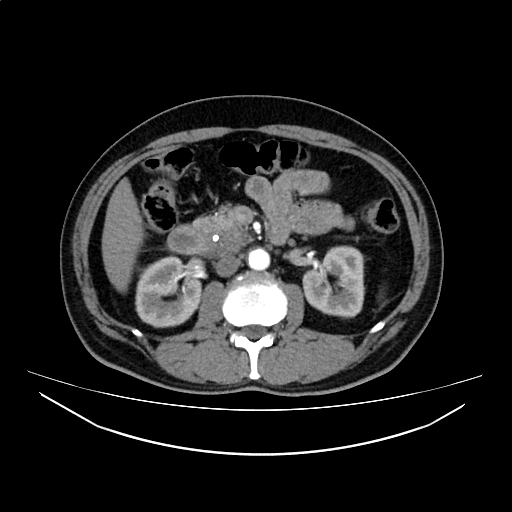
Axial slice of a contrast-enhanced CT, soft-tissue window.
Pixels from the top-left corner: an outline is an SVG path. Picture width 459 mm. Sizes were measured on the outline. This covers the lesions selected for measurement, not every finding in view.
Measured lesion: Tumor in the head of the pancreas: 29 × 19 mm; outline M239 229L245 233L246 240L237 251L227 255H222L219 253L218 246L221 237L225 232Z.
Pathology of the tumor in the head of the pancreas: pancreatic ductal adenocarcinoma.